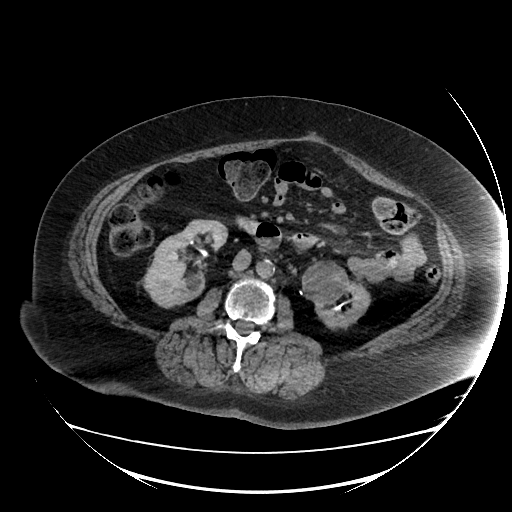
Axial slice of a contrast-enhanced CT, soft-tissue window (W 350, L 50).
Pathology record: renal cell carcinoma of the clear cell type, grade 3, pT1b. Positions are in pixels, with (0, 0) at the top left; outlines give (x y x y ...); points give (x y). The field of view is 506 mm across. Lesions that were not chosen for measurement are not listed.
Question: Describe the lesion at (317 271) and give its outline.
Answer: Tumor in the left kidney, 4.6 × 4.1 cm, averaging 25 HU; outline (318 262 331 262 343 268 347 277 347 285 341 297 331 302 324 303 309 299 302 288 302 279 308 267).